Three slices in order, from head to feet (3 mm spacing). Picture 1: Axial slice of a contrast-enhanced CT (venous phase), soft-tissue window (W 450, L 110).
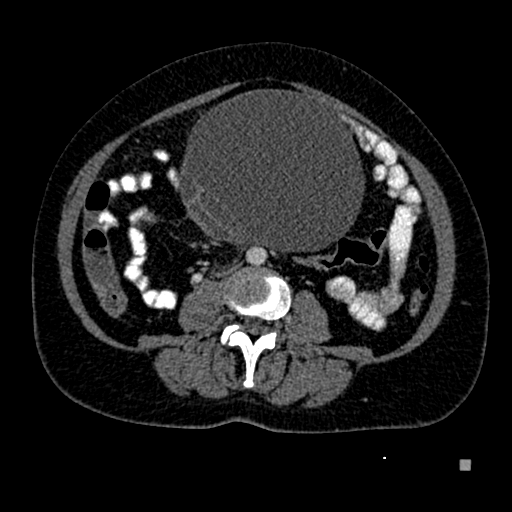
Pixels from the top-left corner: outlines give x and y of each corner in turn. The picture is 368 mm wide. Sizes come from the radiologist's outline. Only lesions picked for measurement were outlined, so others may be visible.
[{"finding": "uterus with the tumor inside it", "details": "133 × 123 mm, about 15 HU", "outline": "<outline>274 89 297 92 328 105 349 133 363 177 364 192 356 215 346 233 320 248 285 250 221 239 193 222 183 205 181 171 189 136 208 111 239 95</outline>"}]
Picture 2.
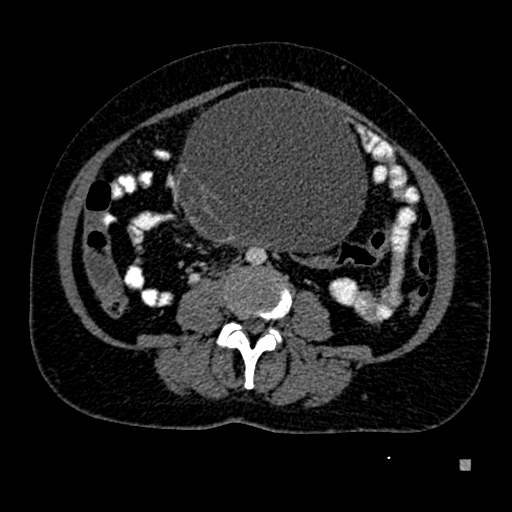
[{"finding": "uterus with the tumor inside it", "details": "137 × 115 mm, averaging 15 HU", "outline": "<outline>269 88 300 92 334 108 351 131 360 155 366 185 366 194 358 218 347 236 321 250 294 251 217 240 192 225 180 206 177 191 178 171 186 139 197 120 206 110 237 94</outline>"}]
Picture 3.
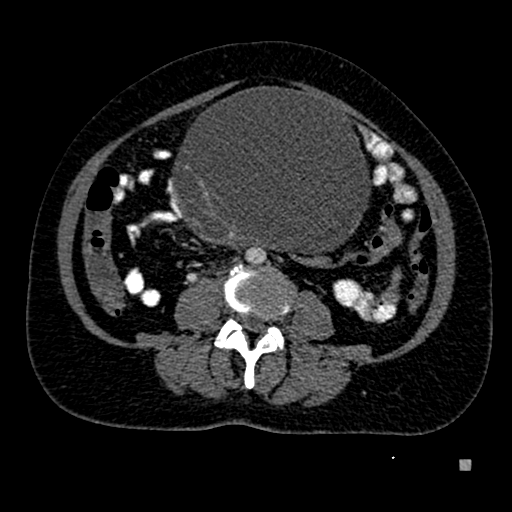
[{"finding": "uterus with the tumor inside it", "details": "141 × 115 mm, mean 20 HU", "outline": "<outline>281 87 310 94 331 104 342 113 353 130 362 153 369 194 360 220 349 238 326 251 299 252 265 245 232 245 217 242 198 234 190 227 177 206 174 194 174 178 179 150 196 119 205 109 238 92 254 88</outline>"}]
Pathology of the tumor in the uterus: endometrioid endometrial carcinoma.